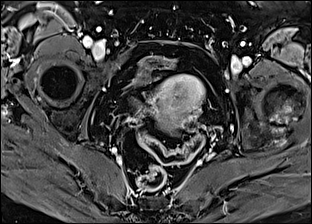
Picture 1: Oblique axial slice of a post-contrast fat-suppressed T1-weighted MRI.
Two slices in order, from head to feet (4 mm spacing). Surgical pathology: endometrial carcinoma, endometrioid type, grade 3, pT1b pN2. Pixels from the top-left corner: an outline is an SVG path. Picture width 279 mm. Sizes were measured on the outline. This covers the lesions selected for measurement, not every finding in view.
- Tumor-bearing uterus: outline M188 74L200 80L205 90L204 98L190 108L169 110L159 97L161 84L172 76Z
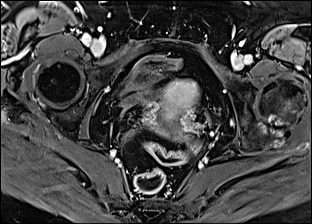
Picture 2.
- Edge of the uterus: outline M173 80H191L198 85L199 91L197 99L192 104L180 106L172 105L169 102L167 96V86Z